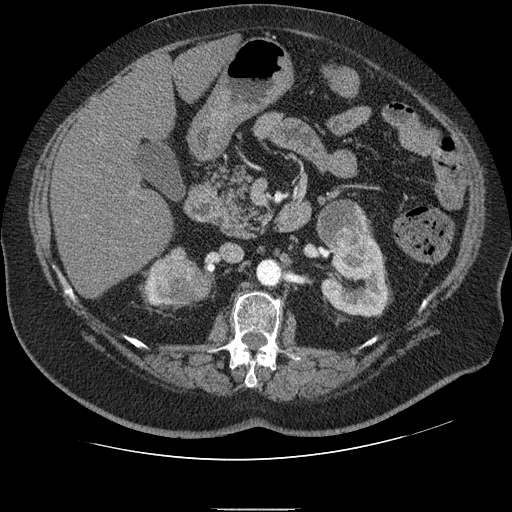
Picture 1: Axial slice of a contrast-enhanced CT, soft-tissue window (W 400, L 40).
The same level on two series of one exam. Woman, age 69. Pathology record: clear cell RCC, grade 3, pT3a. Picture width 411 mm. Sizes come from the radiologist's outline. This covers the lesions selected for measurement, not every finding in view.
Selected for measurement:
- Mass in the right kidney: 4.9 × 4.6 cm, averaging 70 HU
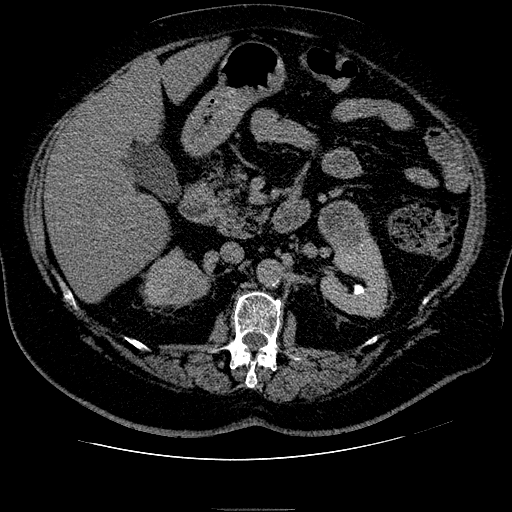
Picture 2: Axial slice of a delayed-phase CT, soft-tissue window (W 300, L 70).
- Mass in the right kidney: 5.0 × 4.4 cm, averaging 55 HU
The mass in the right kidney measures 70 HU on picture 1 and 55 HU on picture 2 (delayed phase).